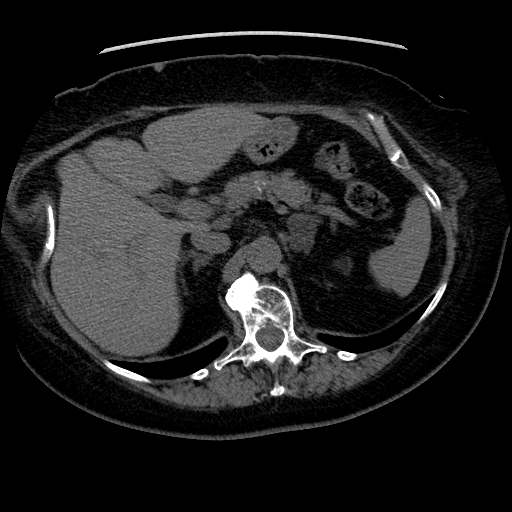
Picture 1: Axial slice of a CT, soft-tissue window.
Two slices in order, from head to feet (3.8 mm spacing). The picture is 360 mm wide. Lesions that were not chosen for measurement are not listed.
Measured lesion:
- Mass in the left adrenal gland: 32 × 25 mm
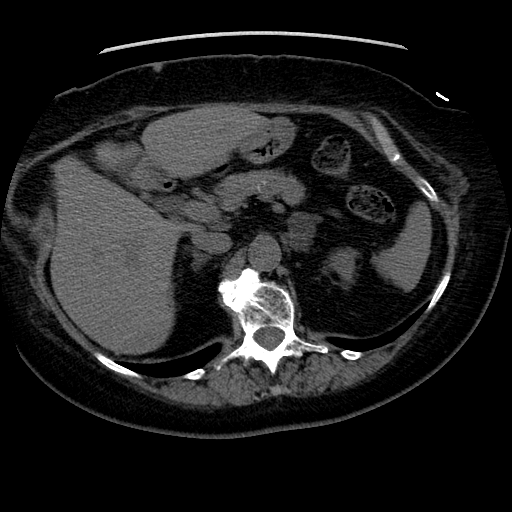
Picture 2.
- Mass in the left adrenal gland: 32 mm in long axis